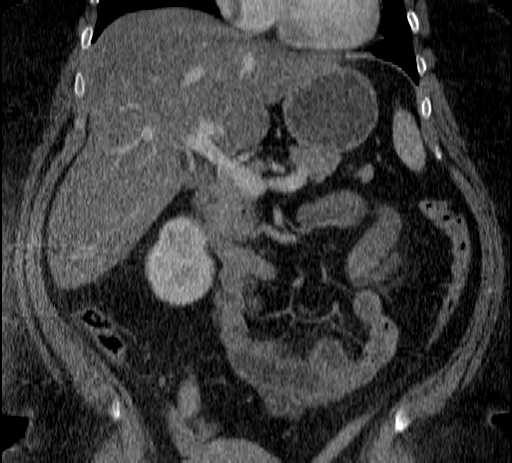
Coronal reformat of a contrast-enhanced CT, soft-tissue window (W 450, L 110).
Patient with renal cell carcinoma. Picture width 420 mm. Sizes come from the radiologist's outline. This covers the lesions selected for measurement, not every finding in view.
- Right renal lesion: 1.9 cm in long axis, mean 120 HU